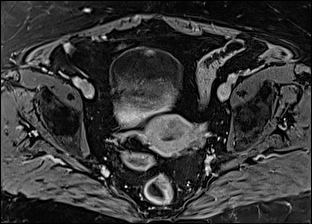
Axial slice of a post-contrast fat-suppressed T1-weighted MRI.
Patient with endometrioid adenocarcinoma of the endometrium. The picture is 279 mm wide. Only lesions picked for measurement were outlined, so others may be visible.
Uterus with the tumor inside it: 4.5 × 3.7 cm.